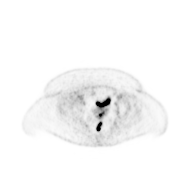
Axial slice of a PET, inverted gray scale from SUV 0 to 5.
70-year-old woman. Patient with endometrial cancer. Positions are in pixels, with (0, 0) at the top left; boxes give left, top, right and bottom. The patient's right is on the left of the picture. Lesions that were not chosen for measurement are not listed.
The picture shows an endometrial mass, mean SUV about 4; <box>99 112 104 117</box>.